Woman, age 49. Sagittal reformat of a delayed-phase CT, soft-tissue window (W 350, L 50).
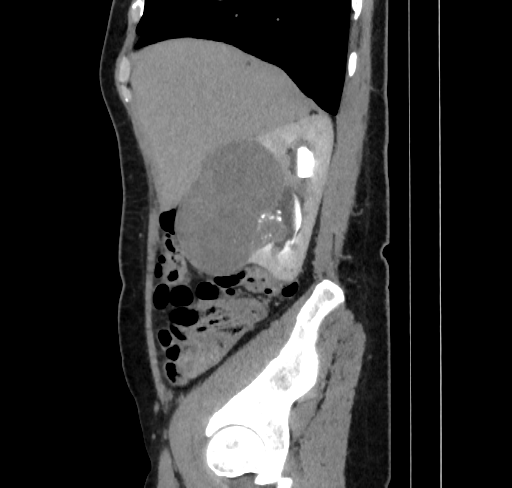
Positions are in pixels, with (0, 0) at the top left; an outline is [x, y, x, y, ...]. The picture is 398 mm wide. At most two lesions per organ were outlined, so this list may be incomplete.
FINDINGS:
1. A tumor in the right kidney is seen (113 mm in long axis); outline [236, 137, 252, 137, 276, 153, 286, 168, 286, 180, 277, 206, 261, 215, 253, 227, 261, 241, 244, 266, 224, 275, 207, 274, 195, 268, 180, 252, 175, 227, 176, 215, 186, 191, 197, 178, 202, 159, 211, 148].
2. The picture shows a lesion in the right kidney, 30 mm in long axis; outline [280, 210, 286, 228, 285, 237, 282, 240, 272, 243, 262, 243, 257, 229, 259, 219, 267, 213].
IMPRESSION: Tissue diagnosis of the tumor in the right kidney: clear cell renal cell carcinoma.